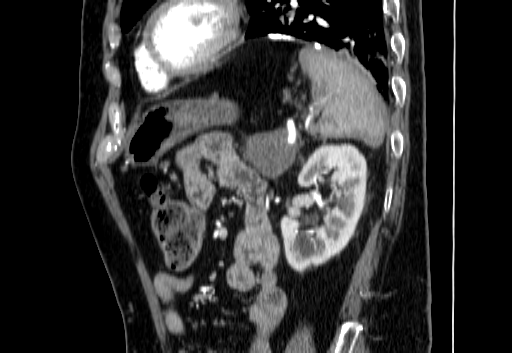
Sagittal reformat of a contrast-enhanced CT (arterial phase), soft-tissue window.
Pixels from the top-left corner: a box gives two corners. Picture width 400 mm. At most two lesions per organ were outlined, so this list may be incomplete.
Measured lesion:
- Tumor in the pancreas: 4.6 cm in long axis; box x1=243 y1=130 x2=299 y2=178